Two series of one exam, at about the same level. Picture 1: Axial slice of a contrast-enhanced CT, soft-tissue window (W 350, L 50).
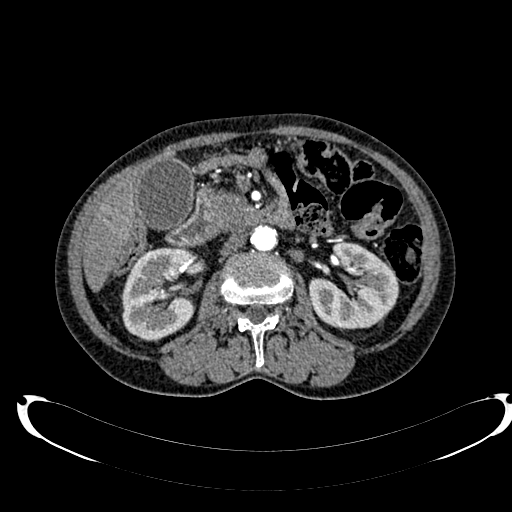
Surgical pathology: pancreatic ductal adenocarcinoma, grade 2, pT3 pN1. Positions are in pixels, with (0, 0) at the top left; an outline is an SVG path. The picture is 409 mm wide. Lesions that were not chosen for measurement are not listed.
A pancreatic head mass is seen (3.1 × 2.4 cm, averaging 50 HU); outline M222 195H232L243 201L249 211L247 221L240 225L233 226L222 223L215 213L214 203L215 199Z.
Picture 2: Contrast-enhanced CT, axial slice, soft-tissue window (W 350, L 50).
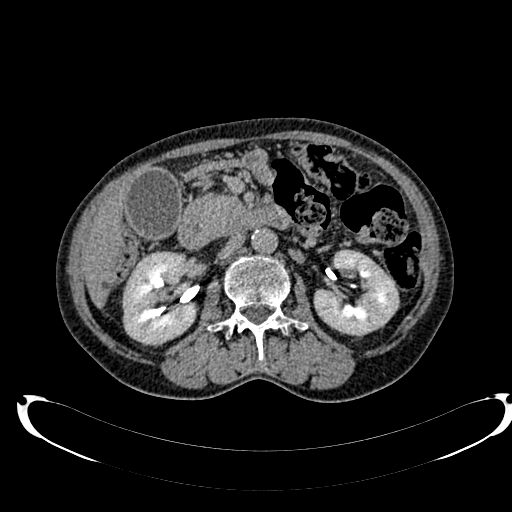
A pancreatic head mass is seen (2.1 × 2.0 cm, about 70 HU); outline M236 197L239 199L242 205L243 212L242 215L235 220H224L221 218L218 213V204L219 201L224 198Z.
The pancreatic head mass measures 50 HU on picture 1 and 70 HU on picture 2.